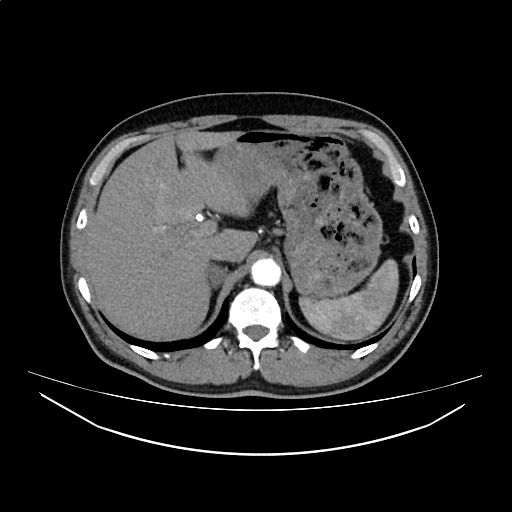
Axial slice of a contrast-enhanced CT, soft-tissue window (W 350, L 50).
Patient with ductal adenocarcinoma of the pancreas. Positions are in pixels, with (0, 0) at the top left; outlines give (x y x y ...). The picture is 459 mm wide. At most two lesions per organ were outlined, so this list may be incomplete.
- Mass in the right adrenal gland: 2.2 cm in long axis; outline (213 264 225 267 227 270 226 277 218 287 211 286 205 275 208 266)